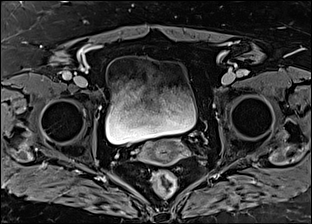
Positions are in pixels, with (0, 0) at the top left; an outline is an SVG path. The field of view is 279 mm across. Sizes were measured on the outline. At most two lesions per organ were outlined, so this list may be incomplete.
FINDINGS: Edge of the uterus: 2.4 × 2.1 cm; outline M158 139H169L174 144V152L172 157L165 162L156 161L151 156V146Z.
Post-contrast fat-suppressed T1-weighted MRI, axial slice.